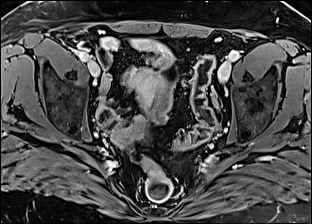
Axial slice of a post-contrast fat-suppressed T1-weighted MRI.
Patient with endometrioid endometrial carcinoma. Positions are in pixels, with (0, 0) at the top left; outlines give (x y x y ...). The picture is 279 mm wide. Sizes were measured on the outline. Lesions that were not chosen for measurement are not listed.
- Edge of the uterus: 69 × 18 mm; outline (142 68 152 70 155 79 148 114 152 141 148 144 141 133 146 115 136 92 136 77)